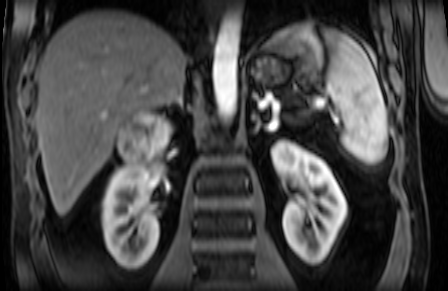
TECHNIQUE: Post-contrast fat-suppressed T1-weighted MRI, coronal reformat.
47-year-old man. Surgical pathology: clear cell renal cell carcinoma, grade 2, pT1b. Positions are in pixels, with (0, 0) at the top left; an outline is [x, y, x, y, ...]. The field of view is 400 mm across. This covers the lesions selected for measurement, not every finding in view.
FINDINGS: Mass in the right kidney: 5.7 cm in long axis; outline [136, 112, 159, 112, 168, 121, 173, 132, 169, 144, 143, 167, 130, 167, 123, 164, 116, 146, 116, 132, 124, 118].